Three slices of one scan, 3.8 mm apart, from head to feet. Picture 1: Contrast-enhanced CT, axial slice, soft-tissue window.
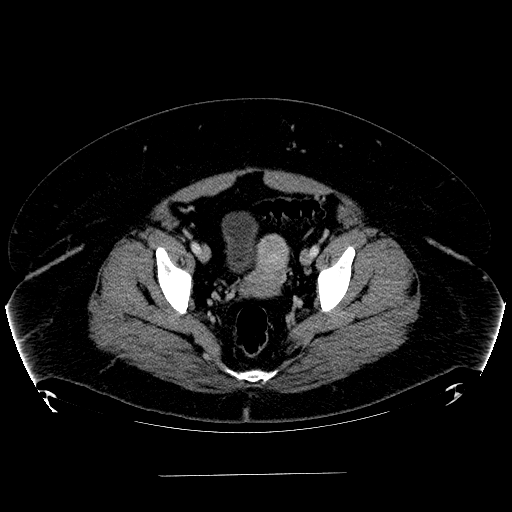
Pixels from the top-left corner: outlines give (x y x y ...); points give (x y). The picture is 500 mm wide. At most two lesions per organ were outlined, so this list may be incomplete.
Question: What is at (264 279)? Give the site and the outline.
Answer: Region outlined for the tumor in the uterus (part 1 of 2), 4.1 cm in long axis; outline (261 267 273 267 283 273 279 291 274 295 250 295 245 290 245 283 247 278).
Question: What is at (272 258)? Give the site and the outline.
Answer: Region outlined for the tumor in the uterus (part 2 of 2), 2.2 × 1.6 cm; outline (269 240 277 241 279 246 278 255 273 262 268 260 264 249 265 242).
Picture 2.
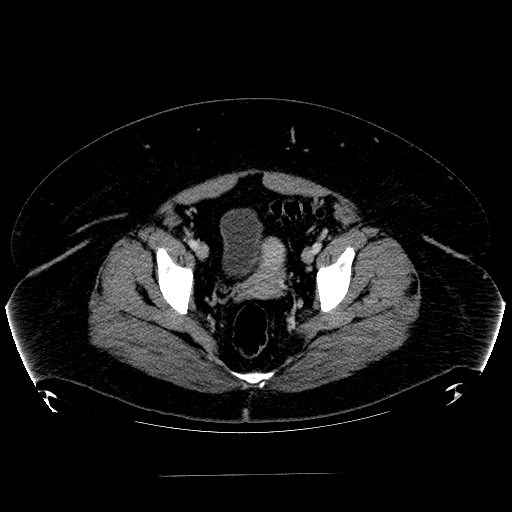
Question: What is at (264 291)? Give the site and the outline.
Answer: Region outlined for the tumor in the uterus, 3.5 × 2.9 cm; outline (268 266 272 267 277 274 280 281 280 292 275 295 257 296 248 294 247 287 252 277 264 267).
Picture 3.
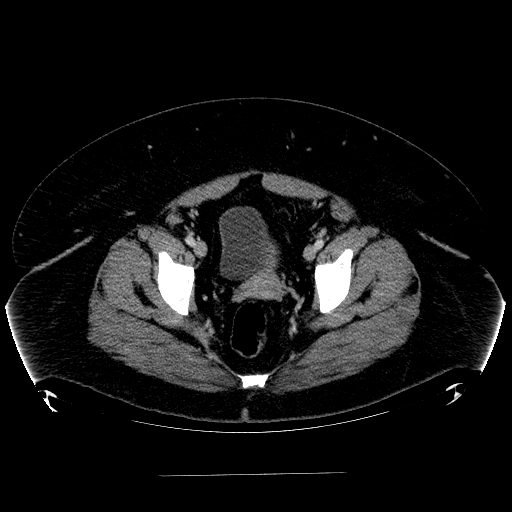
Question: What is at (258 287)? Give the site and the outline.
Answer: Region outlined for the tumor in the uterus, 3.7 × 2.9 cm; outline (267 270 277 276 281 290 281 293 277 298 268 299 246 295 245 285 252 276).
Tissue diagnosis of the tumor in the uterus: endometrioid adenocarcinoma of the endometrium.